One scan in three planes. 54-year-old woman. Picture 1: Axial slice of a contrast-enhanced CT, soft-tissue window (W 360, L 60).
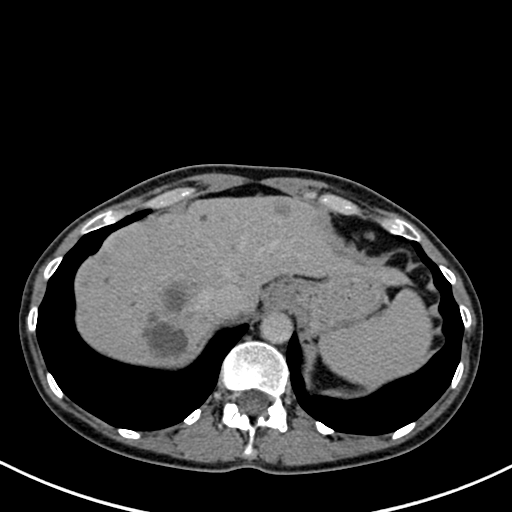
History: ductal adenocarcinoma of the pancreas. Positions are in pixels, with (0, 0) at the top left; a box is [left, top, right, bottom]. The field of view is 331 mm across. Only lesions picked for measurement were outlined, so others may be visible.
FINDINGS:
1. Hepatic mass (no. 1): 35 × 27 mm, about 25 HU; box [138, 318, 189, 360].
2. A hepatic mass (no. 2) is seen (27 × 25 mm, averaging 45 HU); box [156, 278, 195, 315].
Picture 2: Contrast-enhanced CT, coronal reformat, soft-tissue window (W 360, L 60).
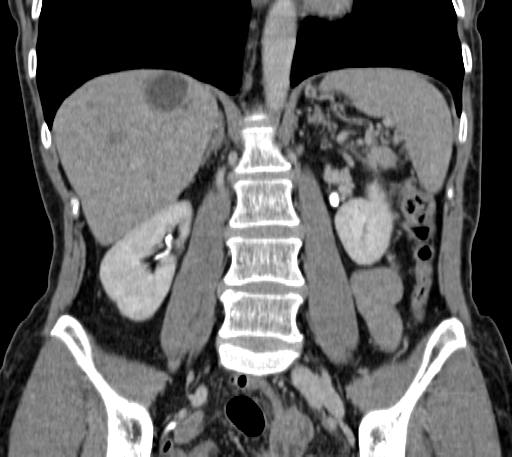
FINDINGS: Hepatic mass (no. 1): 34 mm in long axis, about 20 HU; box [138, 72, 189, 113].
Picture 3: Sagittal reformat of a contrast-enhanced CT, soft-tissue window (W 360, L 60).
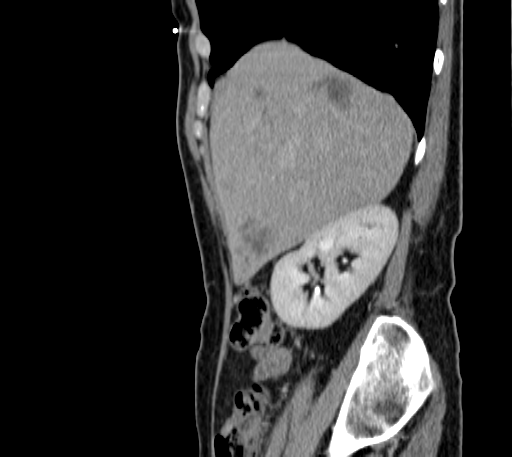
FINDINGS: The picture shows a hepatic mass (no. 1), 26 × 20 mm, mean 35 HU; box [317, 79, 355, 108].
Over the whole scan the hepatic mass (no. 1) measures 35 × 27 mm across and 27 mm from top to bottom, about 12 mL.